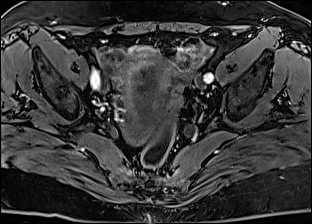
Picture 1: Post-contrast fat-suppressed T1-weighted MRI, axial slice.
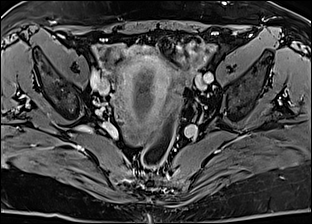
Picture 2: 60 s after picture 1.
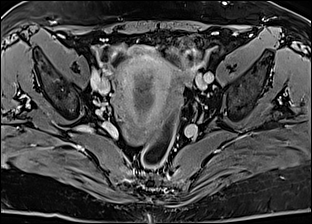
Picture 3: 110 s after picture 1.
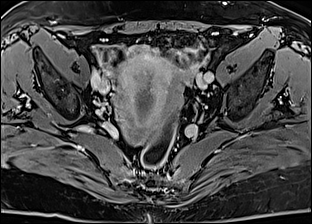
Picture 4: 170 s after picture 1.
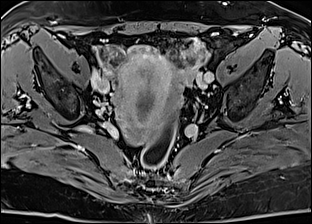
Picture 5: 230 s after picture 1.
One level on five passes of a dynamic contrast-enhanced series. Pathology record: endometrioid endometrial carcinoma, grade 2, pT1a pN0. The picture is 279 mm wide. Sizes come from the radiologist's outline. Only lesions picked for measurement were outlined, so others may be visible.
- Uterus (wall and tumor together): 70 × 44 mm
Compared with picture 1, the uterus (wall and tumor together) has a signal of 1.7× on picture 2, 1.7× on picture 3, 1.8× on picture 4 and 1.8× on picture 5.